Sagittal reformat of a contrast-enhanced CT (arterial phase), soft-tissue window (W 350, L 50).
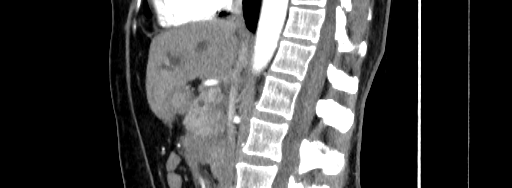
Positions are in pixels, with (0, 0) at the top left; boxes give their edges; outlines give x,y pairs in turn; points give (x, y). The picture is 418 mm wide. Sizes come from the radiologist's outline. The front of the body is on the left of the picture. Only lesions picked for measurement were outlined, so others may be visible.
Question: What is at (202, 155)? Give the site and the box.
Answer: Pancreatic head mass (part 1 of 2), 7 mm in long axis; box (left=197, top=151, right=204, bottom=156).
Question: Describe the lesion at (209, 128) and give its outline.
Answer: Pancreatic head mass (part 2 of 2), 32 × 29 mm; outline (190,107,208,107,211,109,210,110,211,112,221,113,221,115,215,121,217,122,216,127,219,129,203,140,194,140,195,138,192,135,192,133,188,132,187,127,185,123,185,119).
Pathology of the pancreatic head mass: pancreatic ductal adenocarcinoma.